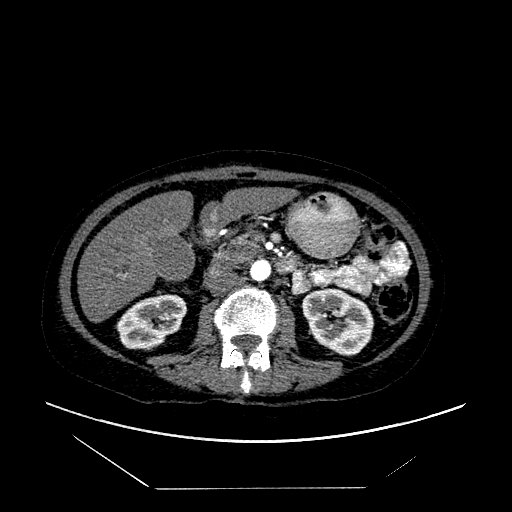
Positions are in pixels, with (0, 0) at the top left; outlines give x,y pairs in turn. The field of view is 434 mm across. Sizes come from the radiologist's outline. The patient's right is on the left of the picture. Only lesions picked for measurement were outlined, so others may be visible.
A tumor in the pancreas is seen (3.4 × 1.8 cm); outline (228,244,247,244,254,245,260,249,258,257,246,263,227,263,222,260,221,256,221,251,223,246).
Axial slice of an arterial-phase CT, soft-tissue window.